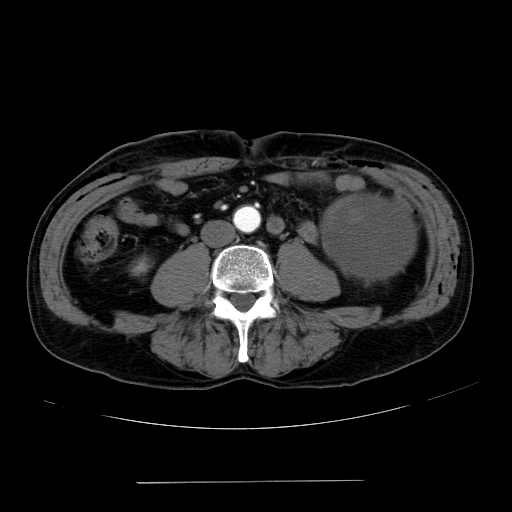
Picture 1: Axial slice of a contrast-enhanced CT, soft-tissue window (W 400, L 90).
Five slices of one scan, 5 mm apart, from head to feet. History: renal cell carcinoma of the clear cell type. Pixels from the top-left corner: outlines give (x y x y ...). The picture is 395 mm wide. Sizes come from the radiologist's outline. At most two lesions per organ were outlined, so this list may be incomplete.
- Lesion in the left kidney: 77 × 67 mm, about 25 HU; outline (374 194 400 205 410 216 416 232 415 249 410 261 396 273 382 279 359 279 341 271 325 253 321 241 320 222 324 211 333 201 349 195)
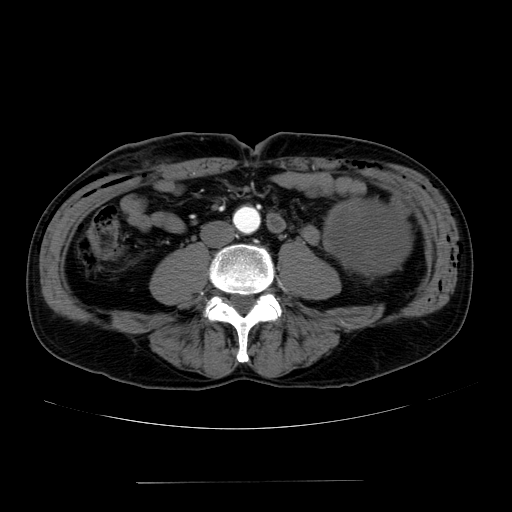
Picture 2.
- Lesion in the left kidney: 71 × 58 mm, averaging 25 HU; outline (350 199 379 200 396 209 407 221 411 234 410 250 403 263 391 272 378 276 364 275 342 265 323 243 324 224 329 209 338 203)
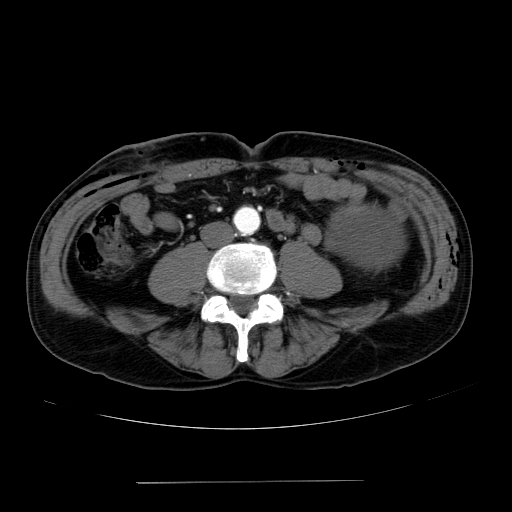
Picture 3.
- Outer part of the lesion in the left kidney: 66 × 50 mm; outline (369 203 392 212 403 225 406 235 407 244 402 259 394 265 377 270 364 269 345 260 333 251 327 239 329 218 332 211 345 204)
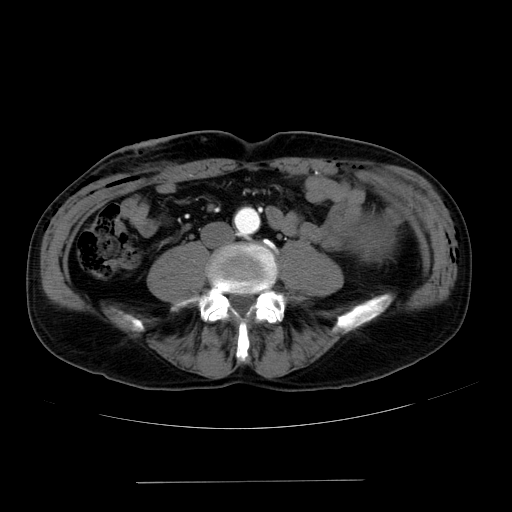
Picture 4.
- Edge of the lesion in the left kidney: 43 × 39 mm; outline (373 212 386 216 394 222 396 228 396 247 388 259 381 262 369 262 359 258 348 251 343 241 345 228 367 213)
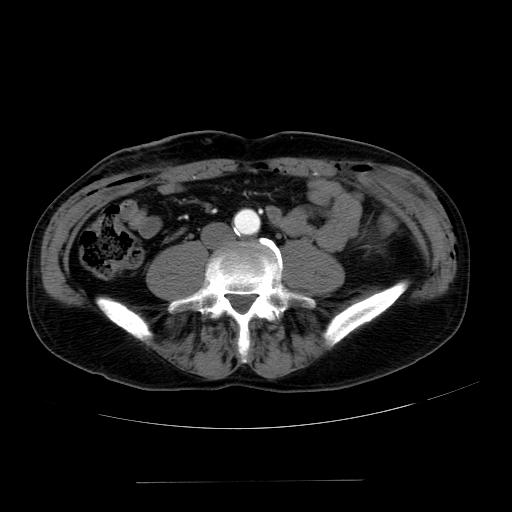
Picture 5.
- Edge of the lesion in the left kidney: 18 × 11 mm; outline (371 226 374 226 376 228 380 240 379 245 375 248 370 247 366 239 368 229)